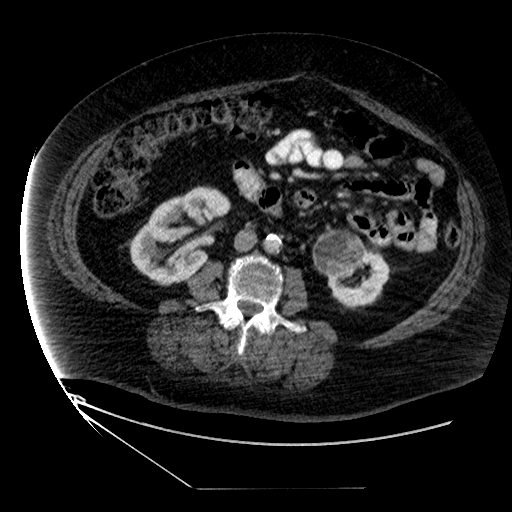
Picture 1: Axial slice of a contrast-enhanced CT, soft-tissue window (W 400, L 90).
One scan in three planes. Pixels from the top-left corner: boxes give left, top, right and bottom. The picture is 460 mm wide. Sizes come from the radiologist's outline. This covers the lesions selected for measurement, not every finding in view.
[{"finding": "left renal mass", "details": "4.8 × 4.2 cm", "box": "<box>313 229 365 275</box>"}]
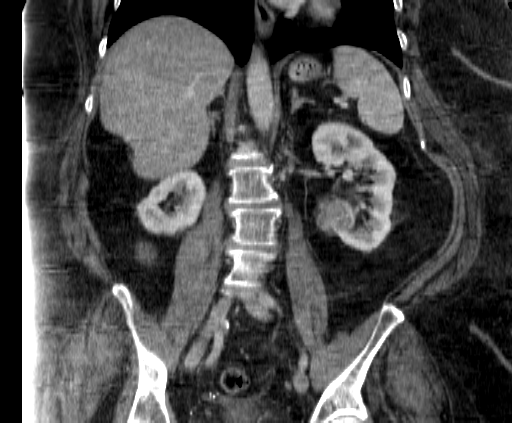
Picture 2: Coronal reformat of a contrast-enhanced CT, soft-tissue window.
[{"finding": "edge of the right renal mass", "details": "2.2 × 1.7 cm", "box": "<box>135 242 154 263</box>"}, {"finding": "lesion in the right adrenal gland", "details": "2.0 cm in long axis", "box": "<box>208 95 225 113</box>"}, {"finding": "left renal mass", "details": "3.8 cm in long axis", "box": "<box>316 198 354 236</box>"}]
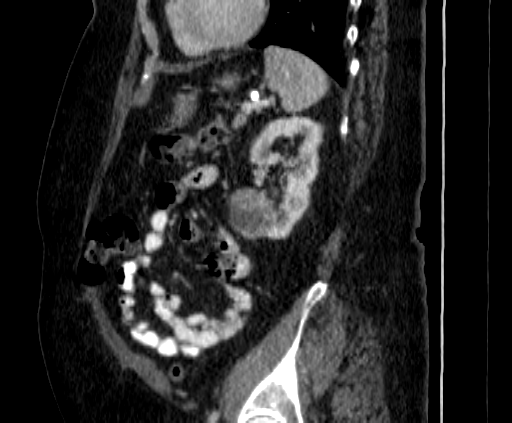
Picture 3: Sagittal reformat of a contrast-enhanced CT, soft-tissue window.
[{"finding": "left renal mass", "details": "5.1 × 4.3 cm", "box": "<box>228 186 275 238</box>"}]
In three dimensions the left renal mass is 5.0 × 4.2 × 4.8 cm (long axis, short axis, height), with a volume near 55 mL. Pathologic stage pT1b, which fits its size.
Tissue diagnosis of the left renal mass: clear cell RCC.